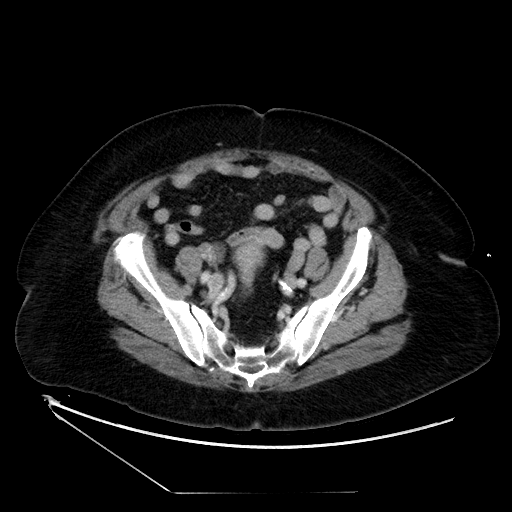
Picture 1: Axial slice of a contrast-enhanced CT, soft-tissue window (W 360, L 60).
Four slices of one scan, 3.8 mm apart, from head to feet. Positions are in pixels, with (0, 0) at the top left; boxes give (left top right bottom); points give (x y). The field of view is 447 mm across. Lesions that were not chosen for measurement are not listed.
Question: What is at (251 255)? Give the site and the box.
Answer: Outer part of the uterus, 4.0 × 2.6 cm; box (234 241 265 284).
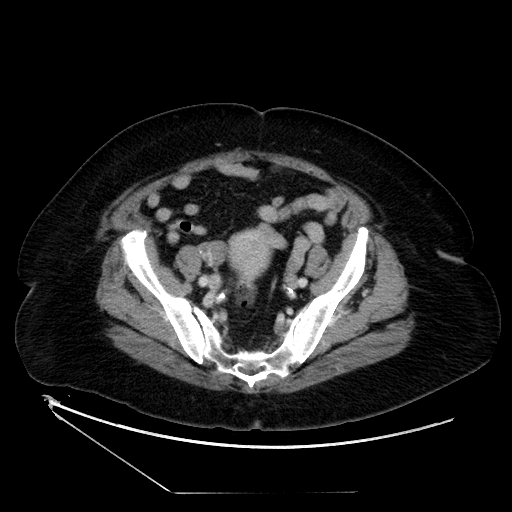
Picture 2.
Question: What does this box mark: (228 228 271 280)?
Answer: Uterus, 4.6 × 3.8 cm, about 100 HU.
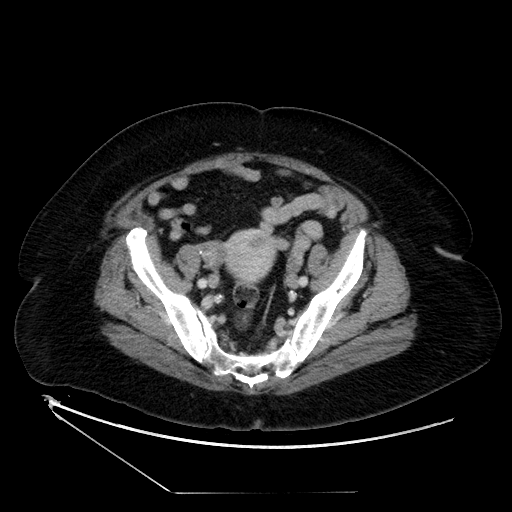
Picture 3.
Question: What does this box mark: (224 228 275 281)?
Answer: Uterus, 4.8 × 4.6 cm, averaging 110 HU.
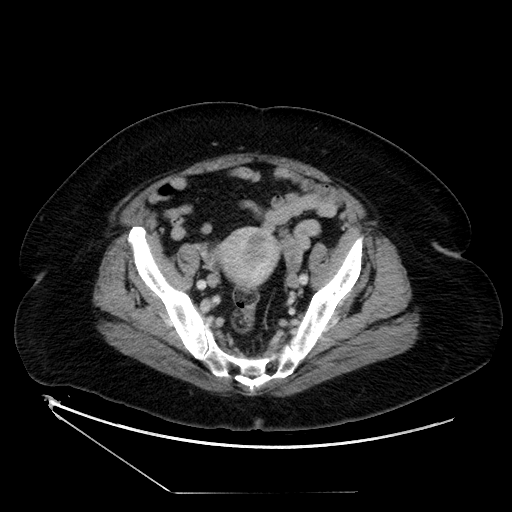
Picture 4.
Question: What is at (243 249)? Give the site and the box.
Answer: Tumor-bearing uterus, 5.7 × 5.0 cm, mean 110 HU; box (216 227 280 284).